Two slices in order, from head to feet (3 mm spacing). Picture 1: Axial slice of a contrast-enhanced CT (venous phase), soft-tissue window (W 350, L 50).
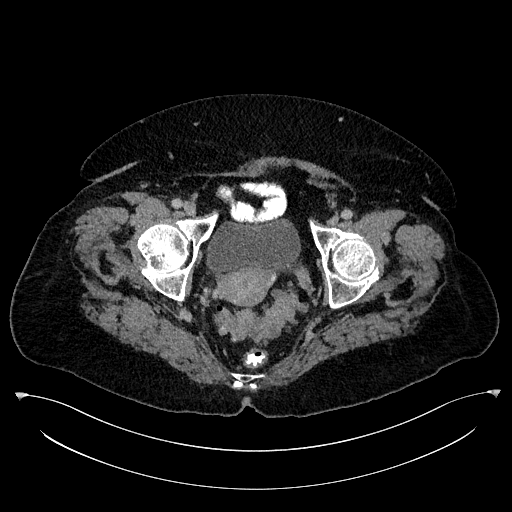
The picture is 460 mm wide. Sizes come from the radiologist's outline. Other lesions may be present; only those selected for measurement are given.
The picture shows a uterine tumor, 1.7 × 1.2 cm, mean 60 HU.
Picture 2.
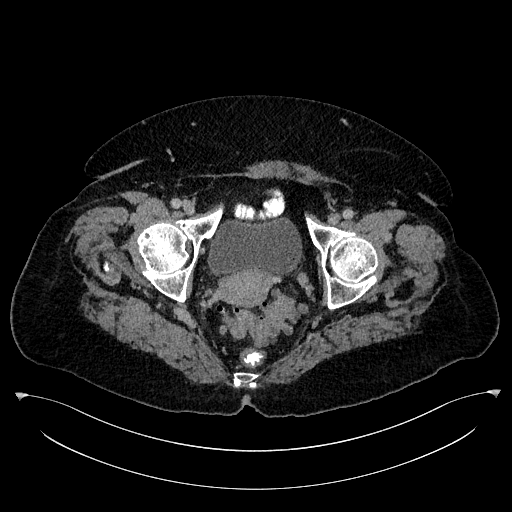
Edge of the uterine tumor: 0.8 cm in long axis.
Tissue diagnosis of the uterine tumor: endometrial carcinoma, endometrioid type.